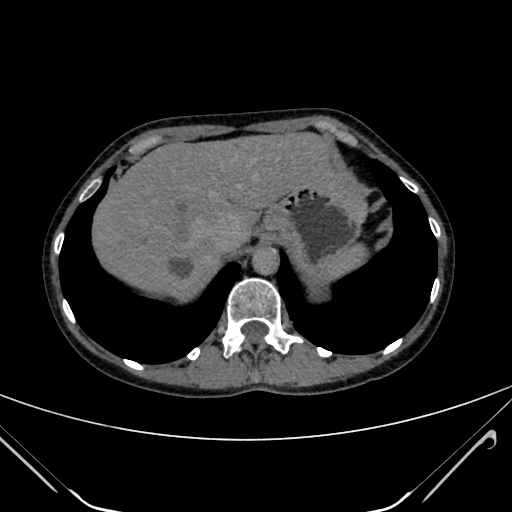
Contrast-enhanced CT, axial slice, soft-tissue window (W 400, L 90).
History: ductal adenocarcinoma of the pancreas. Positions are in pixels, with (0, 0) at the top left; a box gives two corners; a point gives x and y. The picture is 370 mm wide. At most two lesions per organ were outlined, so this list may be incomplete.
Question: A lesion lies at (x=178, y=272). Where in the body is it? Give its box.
Answer: Lesion in the liver, 2.1 cm in long axis, mean 25 HU; box x1=166 y1=255 x2=194 y2=280.
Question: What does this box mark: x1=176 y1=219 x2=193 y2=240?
Answer: Edge of the mass in the liver, 1.6 cm in long axis.